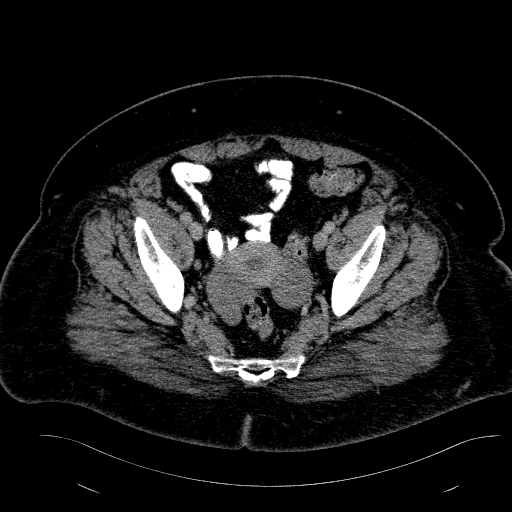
Axial slice of a CT, soft-tissue window.
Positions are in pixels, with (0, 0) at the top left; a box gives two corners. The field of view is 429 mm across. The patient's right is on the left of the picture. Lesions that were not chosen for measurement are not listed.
| Finding | Details | Position |
|---|---|---|
| Outlined region in the uterus | 22 × 18 mm | box x1=243 y1=252 x2=268 y2=272 |
| Left pelvic lymph node | 10 mm in short axis | box x1=333 y1=207 x2=348 y2=224 |
Tissue diagnosis of the tumor in the uterus: endometrioid adenocarcinoma of the endometrium.